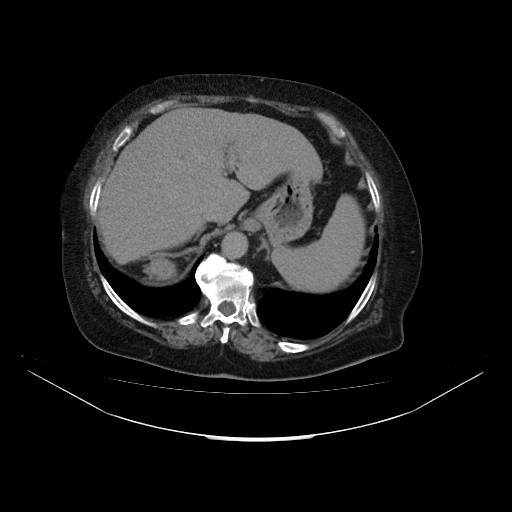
Picture 1: CT, axial slice, soft-tissue window.
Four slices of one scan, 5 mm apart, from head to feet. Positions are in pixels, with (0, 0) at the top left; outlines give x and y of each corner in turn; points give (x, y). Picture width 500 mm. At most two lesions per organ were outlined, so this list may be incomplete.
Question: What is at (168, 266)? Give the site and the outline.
Answer: Outer part of the outlined region in the right kidney, 3.1 × 2.2 cm; <outline>163 257 172 262 175 266 175 272 169 278 155 278 145 273 145 268 152 259</outline>.
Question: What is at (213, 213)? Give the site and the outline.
Answer: Edge of the tumor thrombus in the inferior vena cava, 1.4 cm in long axis; <outline>211 208 217 210 218 215 216 217 212 217 206 215 205 211</outline>.
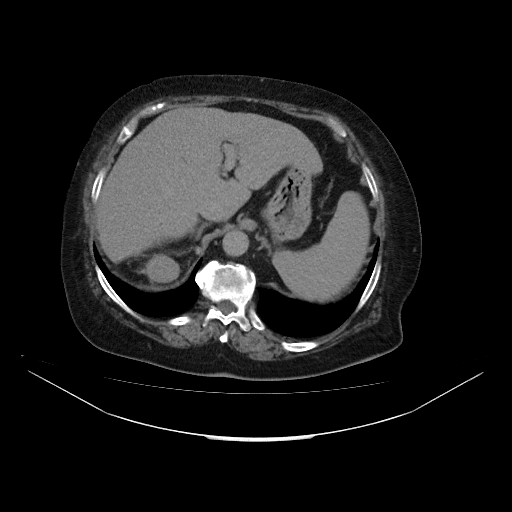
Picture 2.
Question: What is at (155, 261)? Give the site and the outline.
Answer: Outer part of the outlined region in the right kidney, 3.5 × 2.8 cm; <outline>161 254 172 258 179 265 179 274 177 278 172 281 163 283 156 282 149 279 145 275 144 271 145 264 152 256</outline>.
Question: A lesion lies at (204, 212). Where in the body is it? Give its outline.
Answer: Outer part of the tumor thrombus in the inferior vena cava, 1.8 × 1.0 cm; <outline>206 207 209 207 217 210 218 213 215 217 210 217 203 214 201 210</outline>.
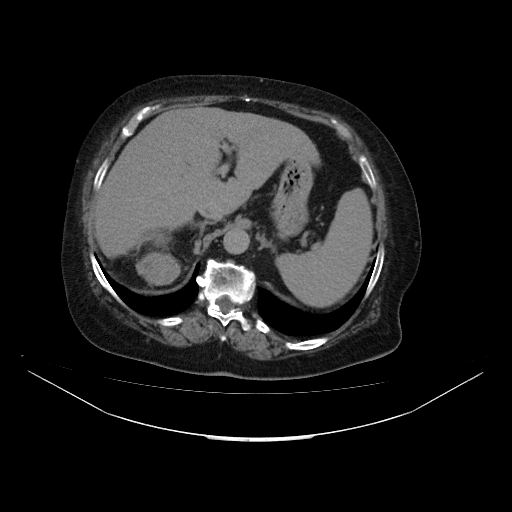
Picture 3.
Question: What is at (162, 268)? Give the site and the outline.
Answer: Outer part of the outlined region in the right kidney, 5.2 × 4.2 cm; <outline>158 234 165 234 170 238 166 252 180 263 180 270 172 282 155 285 146 281 138 274 137 264 143 256 155 250 152 243 153 237</outline>.
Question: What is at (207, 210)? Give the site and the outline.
Answer: Edge of the tumor thrombus in the inferior vena cava, 1.6 cm in long axis; <outline>204 207 212 207 216 209 216 214 214 216 207 216 201 213 201 209</outline>.
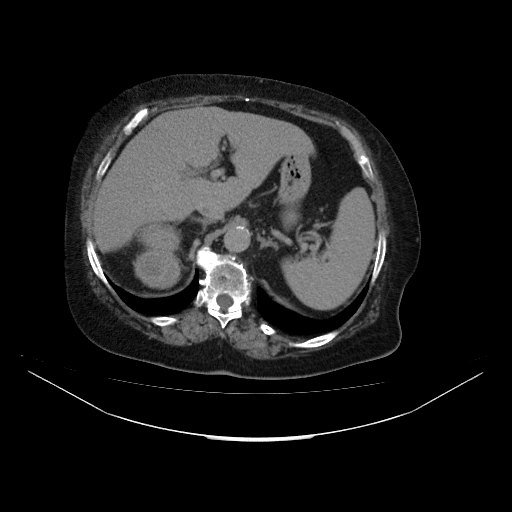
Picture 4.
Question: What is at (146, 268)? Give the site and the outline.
Answer: Outlined region in the right kidney, 6.6 cm in long axis; <outline>148 224 163 224 175 229 179 234 174 253 180 262 181 273 169 288 149 286 136 276 133 268 135 256 144 250 139 241 139 231</outline>.
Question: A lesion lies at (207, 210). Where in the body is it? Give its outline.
Answer: Edge of the tumor thrombus in the inferior vena cava, 1.6 × 1.0 cm; <outline>204 206 210 206 214 208 215 212 213 215 206 215 200 212 200 209</outline>.